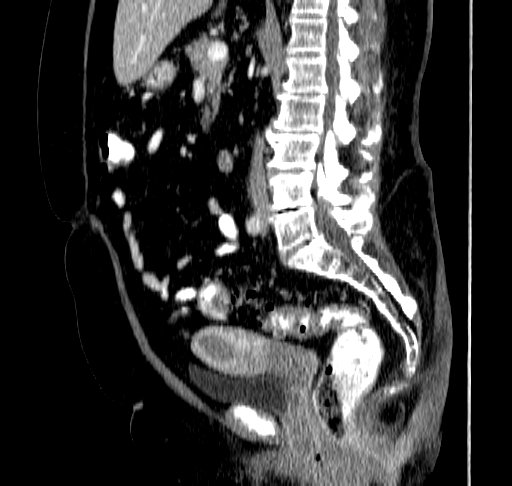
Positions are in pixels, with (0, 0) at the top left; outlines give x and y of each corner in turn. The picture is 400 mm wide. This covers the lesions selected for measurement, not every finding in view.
[{"finding": "region outlined for the mass in the uterus", "outline": "<outline>199 336 237 336 249 339 245 344 253 349 269 348 273 342 288 342 309 349 317 366 309 389 293 389 288 381 272 373 269 365 255 360 223 363 213 360 197 350 196 339</outline>"}]
Tissue diagnosis of the mass in the uterus: endometrioid adenocarcinoma of the endometrium.
Sagittal reformat of a contrast-enhanced CT, soft-tissue window.